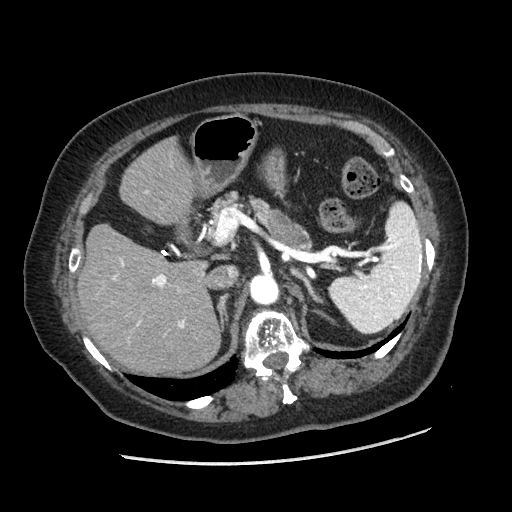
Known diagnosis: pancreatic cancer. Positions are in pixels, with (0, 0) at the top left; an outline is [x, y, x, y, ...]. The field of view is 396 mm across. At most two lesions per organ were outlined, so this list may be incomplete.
[{"finding": "mass in the pancreas", "details": "4.2 × 1.9 cm, mean 70 HU", "outline": "[273, 209, 279, 210, 304, 228, 310, 240, 308, 248, 301, 249, 291, 247, 274, 238, 267, 227, 266, 212]"}]
Contrast-enhanced CT, axial slice, soft-tissue window (W 400, L 50).